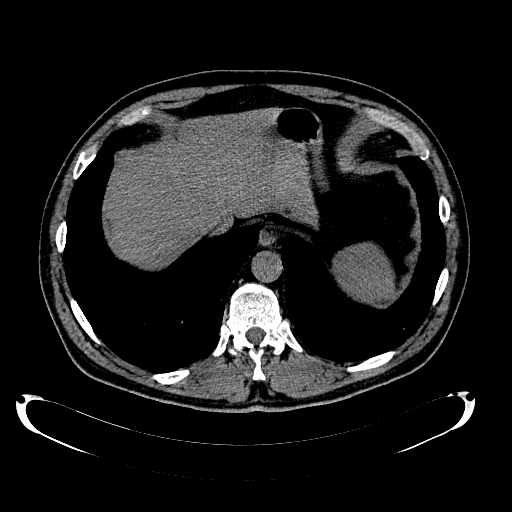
Picture 1: Axial slice of a delayed-phase CT, soft-tissue window (W 300, L 70).
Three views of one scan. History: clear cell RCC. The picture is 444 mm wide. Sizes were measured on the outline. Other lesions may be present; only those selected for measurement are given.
FINDINGS: Hepatic lesion: 12 mm in long axis, mean −15 HU.
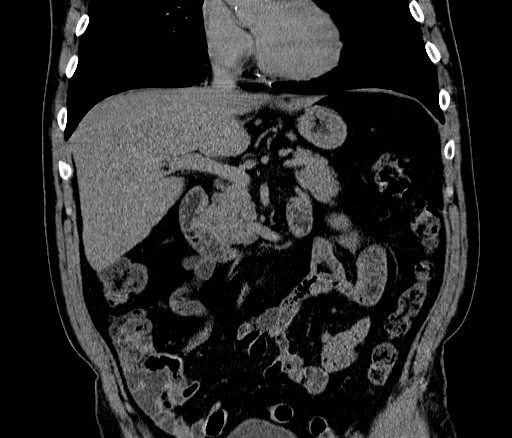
Picture 2: Delayed-phase CT, coronal reformat, soft-tissue window (W 300, L 70).
FINDINGS: A hepatic lesion is seen (12 × 6 mm, mean −25 HU).
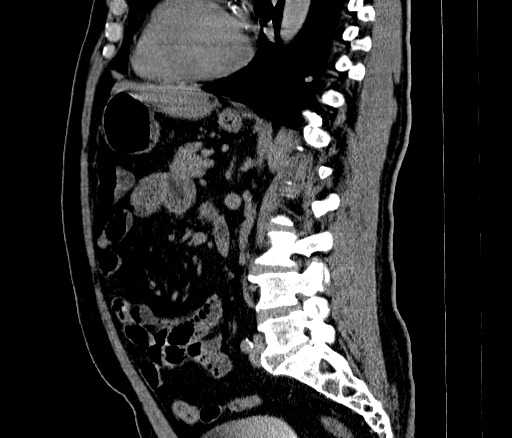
Picture 3: Delayed-phase CT, sagittal reformat, soft-tissue window (W 300, L 70).
FINDINGS: A hepatic lesion is seen (9 × 7 mm).
Whole hepatic lesion: 12 × 8 × 6 mm (long axis, short axis, height); volume about 0.3 mL.